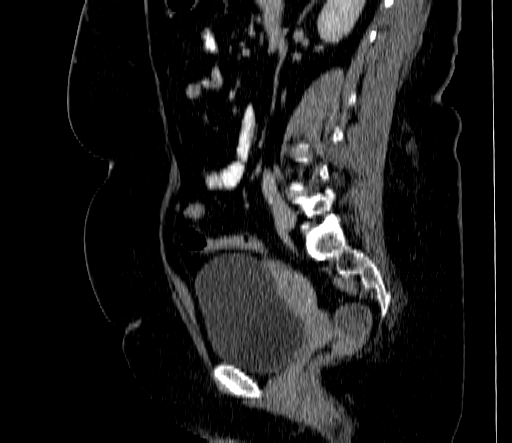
CT, sagittal reformat, soft-tissue window (W 300, L 70).
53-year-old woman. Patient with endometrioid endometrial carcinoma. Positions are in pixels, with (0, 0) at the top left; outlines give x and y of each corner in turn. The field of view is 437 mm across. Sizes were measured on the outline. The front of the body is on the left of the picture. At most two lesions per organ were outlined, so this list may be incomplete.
- Outlined region in the uterus: 5.6 cm in long axis, averaging 60 HU; <outline>294 274 302 282 310 299 311 314 325 320 325 325 311 325 306 317 294 308 293 302 281 280 283 275</outline>